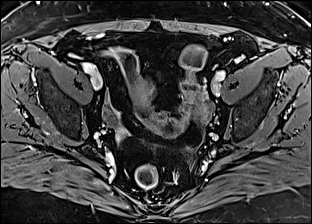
Fat-suppressed T1-weighted MRI, axial slice.
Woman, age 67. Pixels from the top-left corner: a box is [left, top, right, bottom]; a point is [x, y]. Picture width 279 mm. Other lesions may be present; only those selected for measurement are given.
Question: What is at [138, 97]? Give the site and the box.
Answer: Edge of the uterus, 28 × 24 mm; box [129, 78, 154, 107].